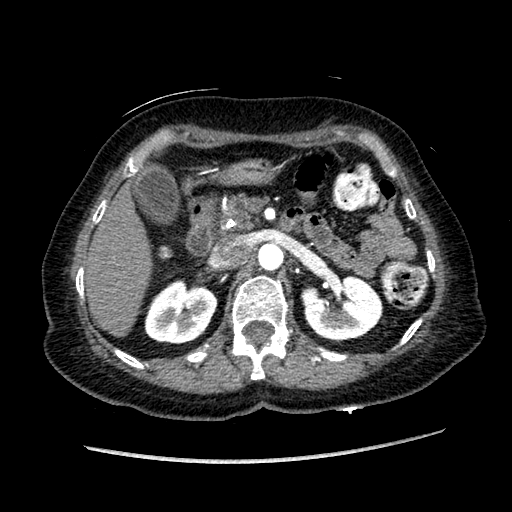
Contrast-enhanced CT, axial slice, soft-tissue window (W 350, L 50).
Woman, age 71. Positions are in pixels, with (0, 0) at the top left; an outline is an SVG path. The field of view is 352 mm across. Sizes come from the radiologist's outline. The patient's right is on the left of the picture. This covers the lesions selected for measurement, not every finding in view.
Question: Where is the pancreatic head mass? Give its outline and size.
Answer: Outline M233 194H243L247 198L245 210L250 216L251 222L250 225L246 227H238L235 219L225 212L228 198Z, 25 × 18 mm.
The pancreatic head mass proved to be pancreatic ductal adenocarcinoma.